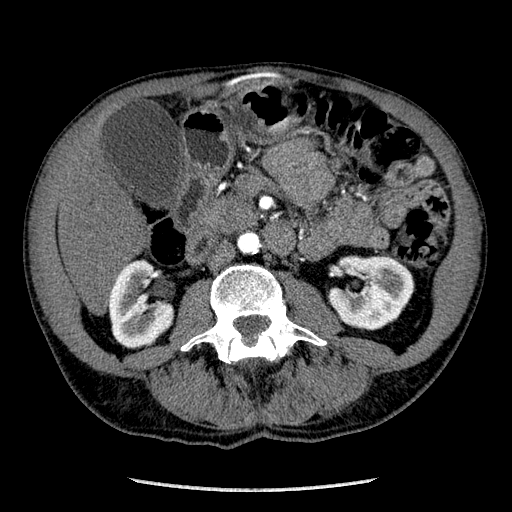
Picture 1: Axial slice of a contrast-enhanced CT (arterial phase), soft-tissue window (W 300, L 70). 360 mm wide.
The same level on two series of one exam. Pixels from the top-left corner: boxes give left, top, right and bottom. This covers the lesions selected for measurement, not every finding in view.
[{"finding": "mass in the head of the pancreas", "details": "4.4 × 2.7 cm, averaging 65 HU", "box": "<box>198 196 259 234</box>"}]
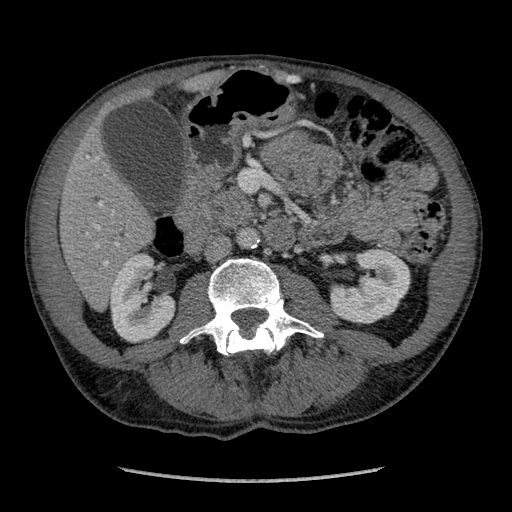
Picture 2: Venous-phase CT, axial slice, soft-tissue window (W 450, L 110). 365 mm wide.
[{"finding": "mass in the head of the pancreas", "details": "3.9 × 2.6 cm, mean 85 HU", "box": "<box>203 189 255 228</box>"}]
The mass in the head of the pancreas measures 65 HU on picture 1 (arterial phase) and 85 HU on picture 2 (venous phase).
The mass in the head of the pancreas proved to be ductal adenocarcinoma of the pancreas.